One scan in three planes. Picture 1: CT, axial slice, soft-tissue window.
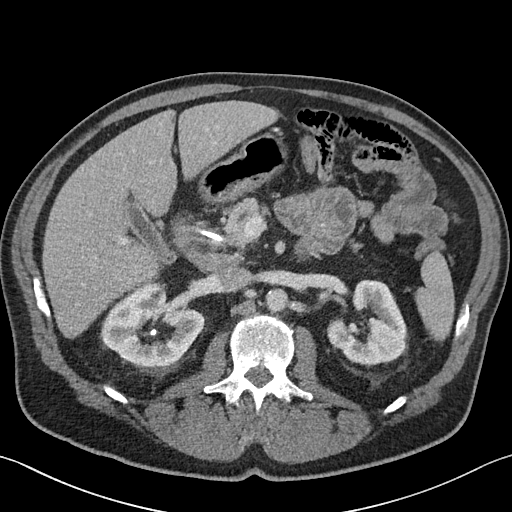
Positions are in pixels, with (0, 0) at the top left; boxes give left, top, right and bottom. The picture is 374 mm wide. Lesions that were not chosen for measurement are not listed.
[{"finding": "peripancreatic lymph node", "details": "4.0 × 1.4 cm", "box": "<box>188 253 242 272</box>"}]
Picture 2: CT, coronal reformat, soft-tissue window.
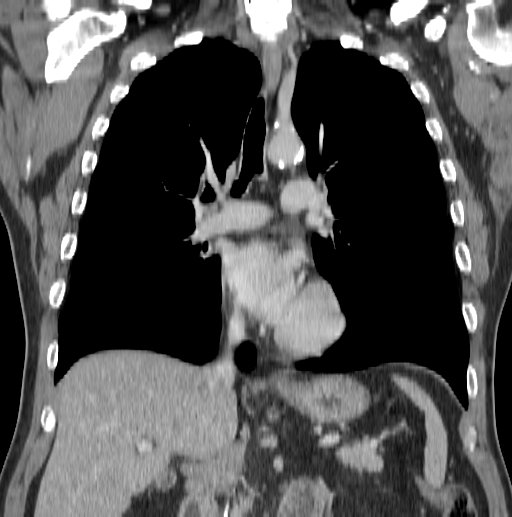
[{"finding": "peripancreatic lymph node", "details": "3.0 cm in short axis", "box": "<box>182 451 247 491</box>"}]
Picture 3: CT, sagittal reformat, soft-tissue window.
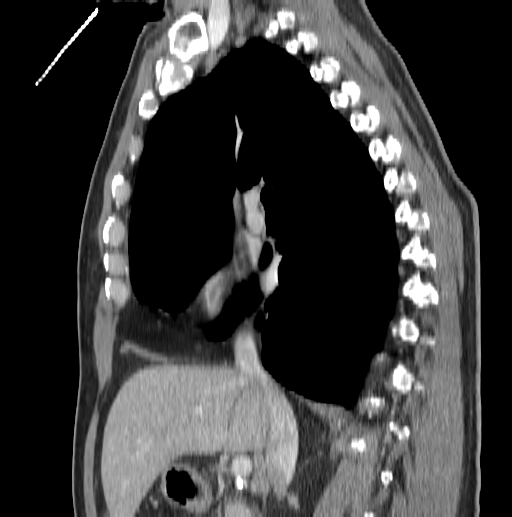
[{"finding": "peripancreatic lymph node", "details": "1.4 cm in short axis", "box": "<box>252 451 271 491</box>"}]
Whole peripancreatic lymph node: 5.0 × 1.4 cm across and 3.0 cm from top to bottom; volume about 8.9 mL.